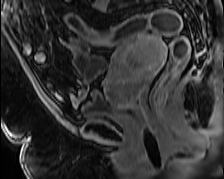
Post-contrast fat-suppressed T1-weighted MRI, sagittal reformat.
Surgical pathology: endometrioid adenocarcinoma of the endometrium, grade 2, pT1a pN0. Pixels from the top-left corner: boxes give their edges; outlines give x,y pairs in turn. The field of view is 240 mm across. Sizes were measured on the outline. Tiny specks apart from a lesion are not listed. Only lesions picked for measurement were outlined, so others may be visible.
Outer part of the mass in the left ovary: 39 × 33 mm; outline (76,52,90,52,90,53,84,54,84,56,100,56,106,62,105,71,92,81,82,81,82,79,71,60,77,55). Uterine tumor (part 1 of 2): 14 × 8 mm; box (left=113, top=88, right=124, bottom=96). The picture shows a uterine tumor (part 2 of 2), 56 × 40 mm; outline (141,39,152,39,156,42,161,43,159,46,162,51,158,62,151,75,146,76,139,83,128,83,127,79,129,76,122,75,126,73,125,71,121,70,123,62,121,57,121,52,125,51,129,45,133,44,135,41,140,41).